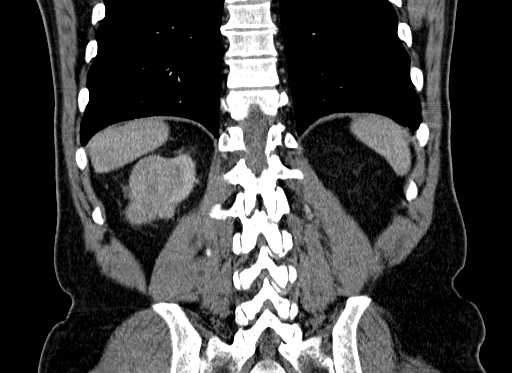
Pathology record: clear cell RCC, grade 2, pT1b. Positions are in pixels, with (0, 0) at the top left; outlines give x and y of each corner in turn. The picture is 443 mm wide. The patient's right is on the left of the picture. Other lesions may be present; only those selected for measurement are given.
Measured lesion: A mass in the right kidney is seen (6.4 × 4.7 cm); <outline>152 155 173 163 179 178 177 190 172 199 172 215 167 218 154 216 151 221 140 224 130 223 125 213 128 194 123 188 129 184 135 163</outline>.
Venous-phase CT, coronal reformat, soft-tissue window.